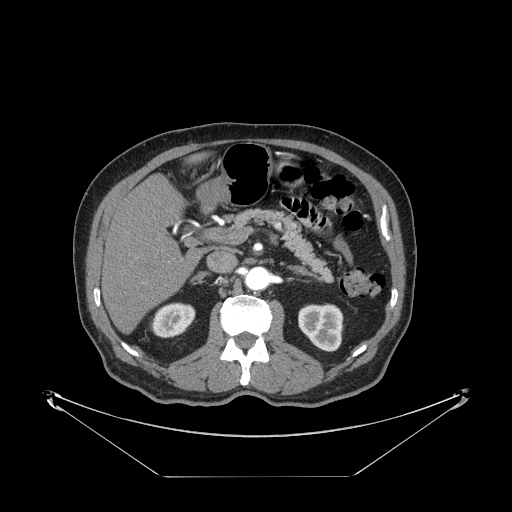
Picture 1: Contrast-enhanced CT, axial slice, soft-tissue window (W 400, L 40), mean of 5 thin slices.
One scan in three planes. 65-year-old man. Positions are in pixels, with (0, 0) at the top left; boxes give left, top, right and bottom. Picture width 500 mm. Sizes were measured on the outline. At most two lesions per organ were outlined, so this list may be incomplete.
A portal lymph node is seen (2.1 × 1.1 cm, about 70 HU); <box>183 236 203 246</box>.
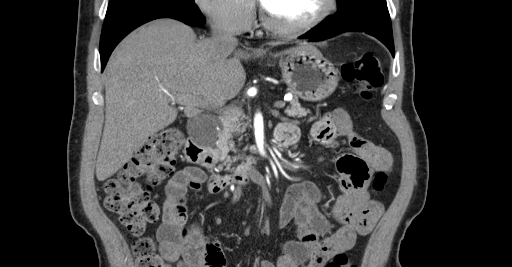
Picture 2: Coronal reformat of a contrast-enhanced CT, soft-tissue window (W 400, L 40).
A portal lymph node is seen (1.1 cm in short axis, averaging 65 HU); <box>183 106 202 117</box>.
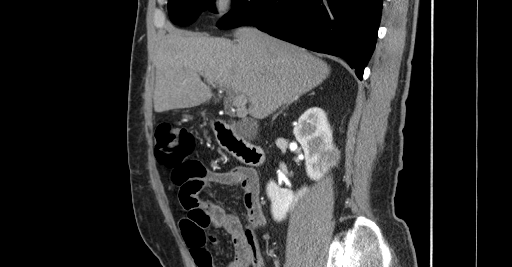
Picture 3: Contrast-enhanced CT, sagittal reformat, soft-tissue window (W 400, L 40).
The picture shows a portal lymph node, 1.3 × 1.1 cm, averaging 65 HU; <box>236 106 247 117</box>. The outer part of the mass in the right kidney is seen (2.1 cm in long axis); <box>318 146 337 165</box>.
Whole portal lymph node: 2.1 × 1.1 × 1.2 cm (long axis, short axis, height); volume about 1.0 mL.